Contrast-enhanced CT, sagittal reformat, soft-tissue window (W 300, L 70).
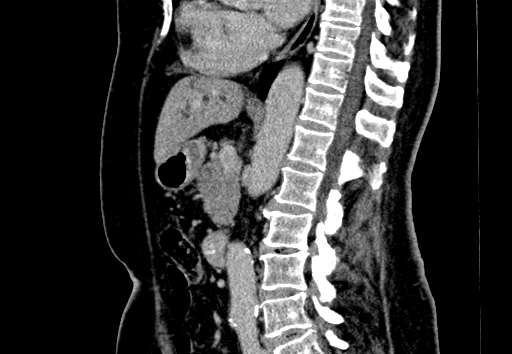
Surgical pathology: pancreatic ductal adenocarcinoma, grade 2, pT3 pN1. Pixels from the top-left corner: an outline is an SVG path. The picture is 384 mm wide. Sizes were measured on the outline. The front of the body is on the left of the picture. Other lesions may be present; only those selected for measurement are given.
- Mass in the head of the pancreas: 2.8 × 2.2 cm, averaging 60 HU; outline M202 168H223L222 173L223 176L226 177L227 181L220 184V192L216 199H203V196L197 187L196 178L195 177L197 173L205 170L202 169Z